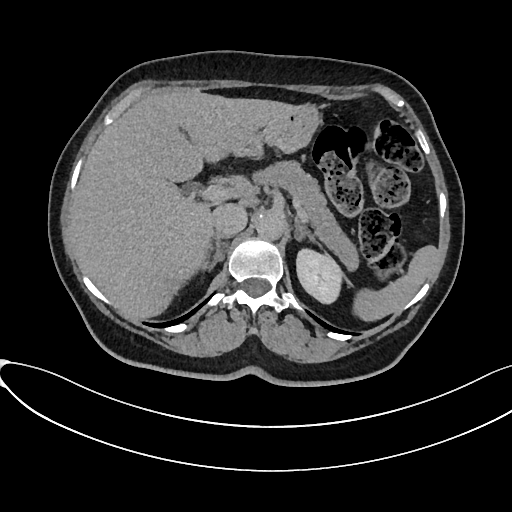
Delayed-phase CT, axial slice, soft-tissue window (W 400, L 50).
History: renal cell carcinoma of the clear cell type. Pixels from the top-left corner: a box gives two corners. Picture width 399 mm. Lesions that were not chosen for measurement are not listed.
- Lesion in the left adrenal gland: 13 × 10 mm, mean 40 HU; box x1=294 y1=225 x2=306 y2=240